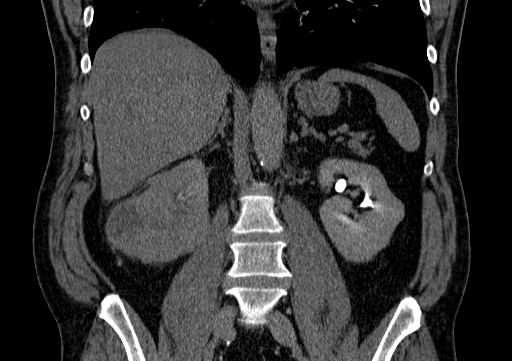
Coronal reformat of a delayed-phase CT, soft-tissue window (W 450, L 110).
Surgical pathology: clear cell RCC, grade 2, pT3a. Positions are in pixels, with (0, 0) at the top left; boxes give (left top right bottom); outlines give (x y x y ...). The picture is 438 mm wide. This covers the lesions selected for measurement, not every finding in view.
Measured lesions: The picture shows a tumor in the right kidney, 10.7 cm in long axis, averaging 50 HU; outline (199 159 204 162 207 174 209 214 206 225 208 227 202 242 169 262 136 260 109 243 106 218 115 203 135 198 145 191 156 178 153 175 168 170 183 160). Right adrenal lesion: 1.2 × 0.7 cm, mean 20 HU; box (219 116 231 125).